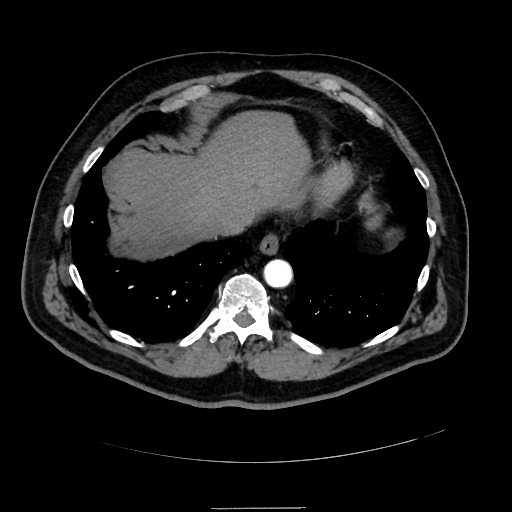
Picture 1: Axial slice of an arterial-phase CT, soft-tissue window (W 360, L 60).
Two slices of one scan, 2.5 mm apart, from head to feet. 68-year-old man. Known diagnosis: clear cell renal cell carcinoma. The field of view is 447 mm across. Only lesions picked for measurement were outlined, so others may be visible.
FINDINGS: The edge of the hepatic lesion is seen (8 × 6 mm).
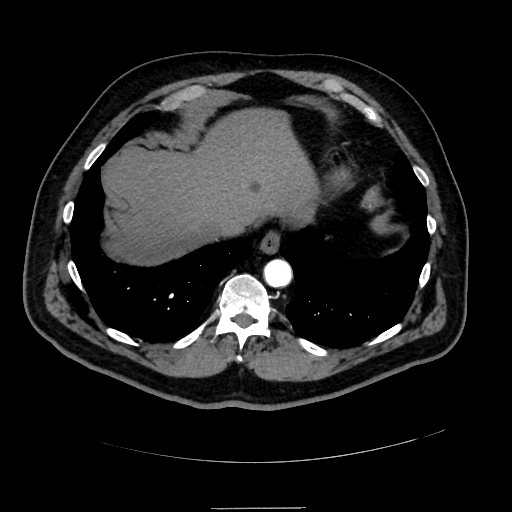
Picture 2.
FINDINGS: A hepatic lesion is seen (11 × 10 mm).